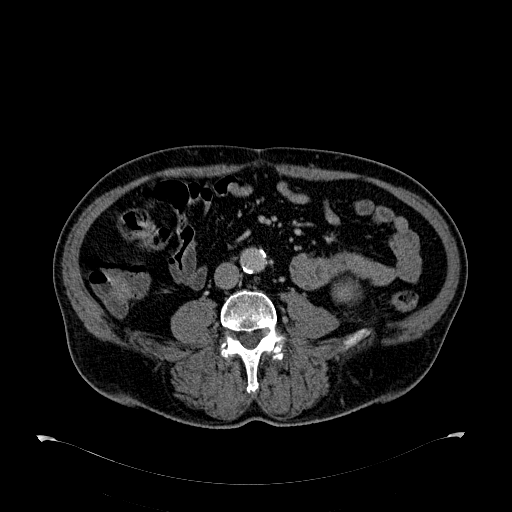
Contrast-enhanced CT (venous phase), axial slice, soft-tissue window, mean of 3 thin slices.
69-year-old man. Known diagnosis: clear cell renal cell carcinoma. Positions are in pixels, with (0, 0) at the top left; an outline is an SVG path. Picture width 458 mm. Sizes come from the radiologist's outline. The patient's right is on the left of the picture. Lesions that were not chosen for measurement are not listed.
Measured lesion: The edge of the mass in the left kidney is seen (2.9 cm in long axis); outline M341 276H352L357 279L362 287V294L360 299L351 306H345L339 303L333 298L332 295V287L337 278Z.